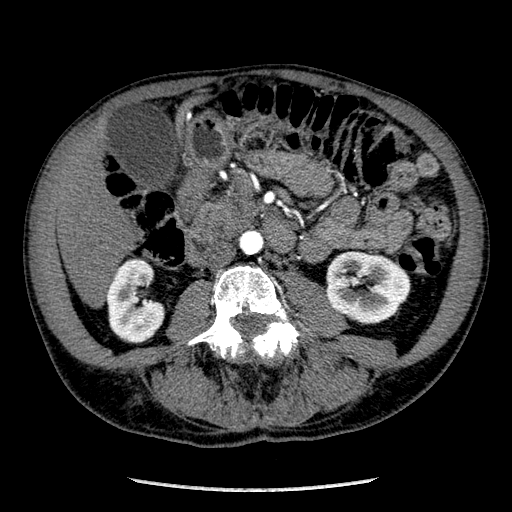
Picture 1: Axial slice of an arterial-phase CT, soft-tissue window (W 300, L 70).
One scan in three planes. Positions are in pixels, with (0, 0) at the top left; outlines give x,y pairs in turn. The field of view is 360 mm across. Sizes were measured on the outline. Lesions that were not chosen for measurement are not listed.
[{"finding": "mass in the head of the pancreas", "details": "4.5 × 3.2 cm, about 55 HU", "outline": "(220,195,240,199,257,216,254,223,239,230,231,239,207,234,194,222,195,214,203,203)"}]
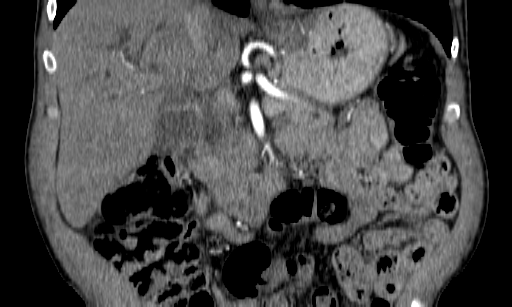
Picture 2: Arterial-phase CT, coronal reformat, soft-tissue window (W 300, L 70).
[{"finding": "mass in the head of the pancreas", "details": "5.1 cm in long axis, averaging 60 HU", "outline": "(230,131,247,131,257,143,260,157,256,171,261,184,256,192,245,198,222,198,218,194,221,192,218,185,204,181,194,172,199,169,198,159,212,155,212,145,219,144,224,134)"}]
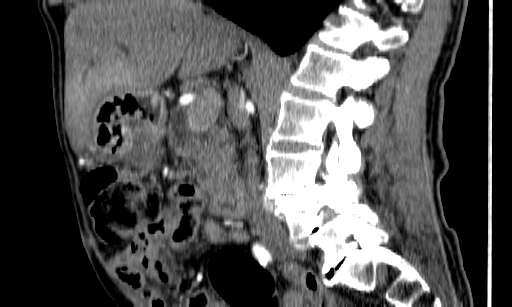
Picture 3: Arterial-phase CT, sagittal reformat, soft-tissue window (W 300, L 70).
[{"finding": "mass in the head of the pancreas", "details": "5.2 × 3.3 cm, averaging 50 HU", "outline": "(210,131,226,131,235,140,233,157,237,174,236,181,227,188,241,198,212,198,198,183,195,175,199,168,195,166,196,160,192,158,190,148,197,142,209,141,212,138)"}]
In three dimensions the mass in the head of the pancreas is 4.5 × 3.2 × 4.8 cm (long axis, short axis, height), with a volume near 30 mL.
Tissue diagnosis of the mass in the head of the pancreas: pancreatic ductal adenocarcinoma.